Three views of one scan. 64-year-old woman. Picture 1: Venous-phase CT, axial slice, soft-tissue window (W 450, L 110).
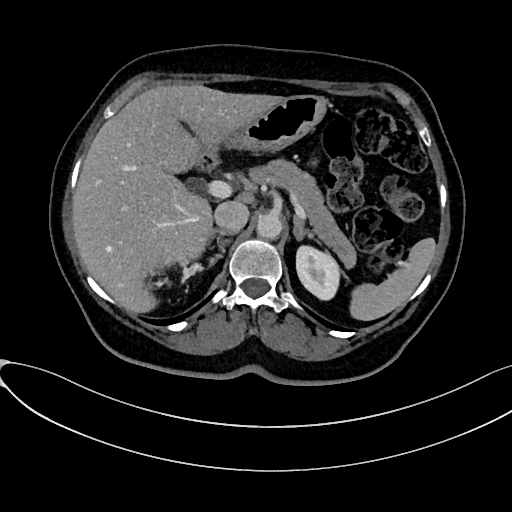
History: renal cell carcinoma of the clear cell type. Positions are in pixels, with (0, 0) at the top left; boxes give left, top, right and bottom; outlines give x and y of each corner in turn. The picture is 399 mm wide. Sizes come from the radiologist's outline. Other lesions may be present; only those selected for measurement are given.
Measured lesions:
- Outer part of the mass in the right kidney: 2.2 × 1.0 cm; <outline>166 258 173 258 174 263 167 267 161 274 151 275 150 268 156 262</outline>
- Left adrenal lesion: 0.9 × 0.6 cm; <box>293 226 300 236</box>
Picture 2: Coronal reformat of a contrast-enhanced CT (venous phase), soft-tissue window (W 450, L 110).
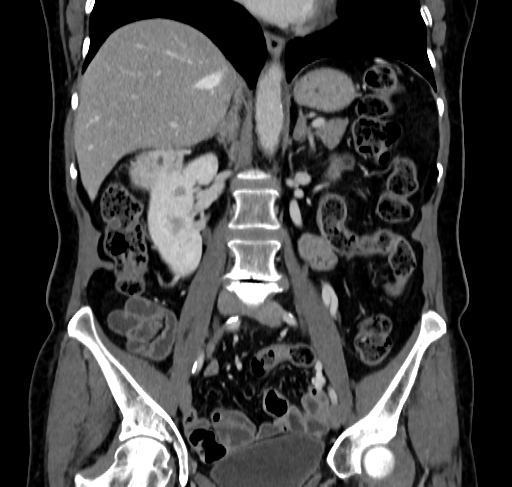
- Edge of the mass in the right kidney: 4.4 × 2.3 cm; <outline>148 150 172 150 182 158 182 170 171 174 160 174 147 186 135 186 131 179 131 167 141 157 143 152</outline>
- Left adrenal lesion: 1.6 cm in long axis; <outline>299 121 300 123 299 138 296 140 293 134 296 123</outline>
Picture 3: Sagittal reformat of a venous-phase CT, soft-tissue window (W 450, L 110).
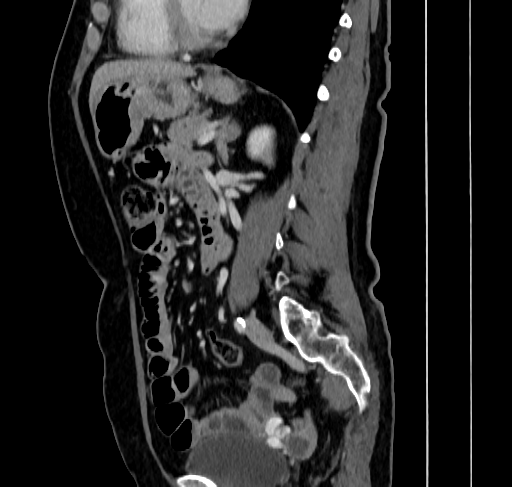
- Left adrenal lesion: 1.6 × 0.9 cm, averaging 80 HU; <outline>233 121 237 125 236 138 234 140 228 140 226 138 226 133</outline>
Whole left adrenal lesion: 0.9 × 0.6 × 1.5 cm (long axis, short axis, height); volume about 0.4 mL.